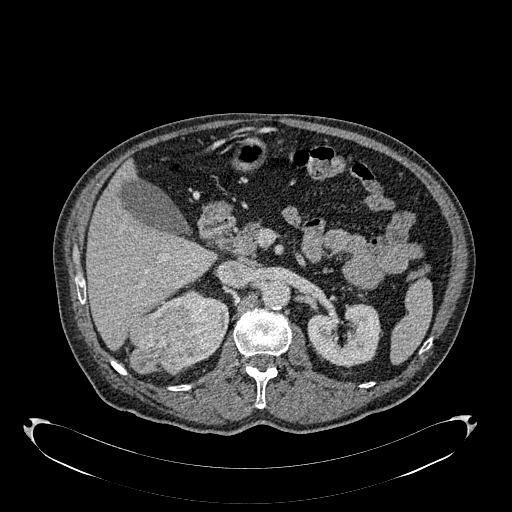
Picture 1: Axial slice of a contrast-enhanced CT (venous phase), soft-tissue window (W 400, L 40).
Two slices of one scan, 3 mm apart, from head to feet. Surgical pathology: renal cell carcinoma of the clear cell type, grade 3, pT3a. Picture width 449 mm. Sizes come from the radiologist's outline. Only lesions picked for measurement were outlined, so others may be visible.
- Mass in the right kidney: 7.5 × 6.3 cm, mean 90 HU
- Right renal mass: 4.8 × 2.8 cm, mean 125 HU
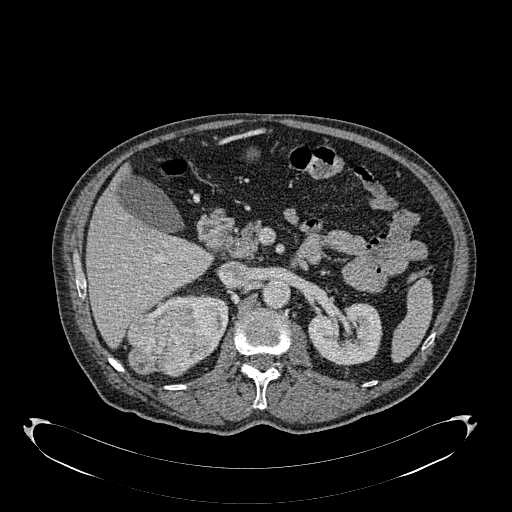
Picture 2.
- Mass in the right kidney: 7.9 × 6.6 cm, about 90 HU
- Edge of the right renal mass: 4.4 × 2.5 cm